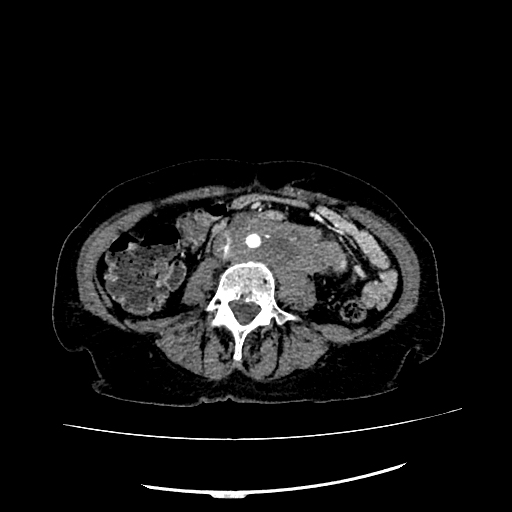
Picture 1: Axial slice of a contrast-enhanced CT, soft-tissue window (W 300, L 70).
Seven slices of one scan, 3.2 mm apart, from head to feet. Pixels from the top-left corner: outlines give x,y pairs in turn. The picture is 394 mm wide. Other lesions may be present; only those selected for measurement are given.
FINDINGS: Retroperitoneal mass: 9.0 × 3.9 cm, mean 70 HU; outline (256,213,271,221,314,227,321,231,321,239,338,244,341,260,333,270,313,274,302,271,279,272,265,259,232,260,228,257,227,246,230,225,240,214).
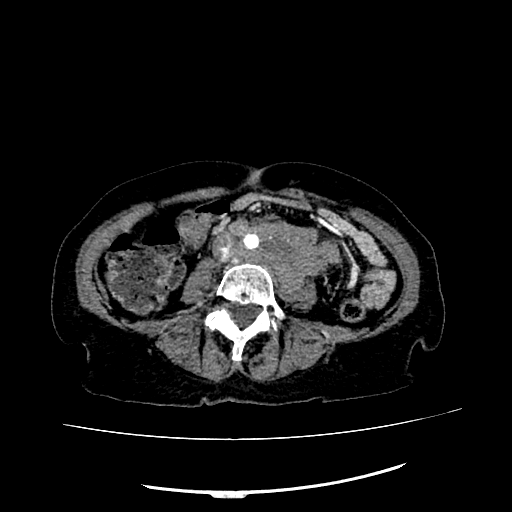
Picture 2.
FINDINGS: Retroperitoneal mass: 8.2 × 4.2 cm, averaging 75 HU; outline (262,220,312,230,316,242,332,245,338,256,324,270,309,272,297,279,285,279,272,267,241,260,233,251,235,242,248,232,249,224).
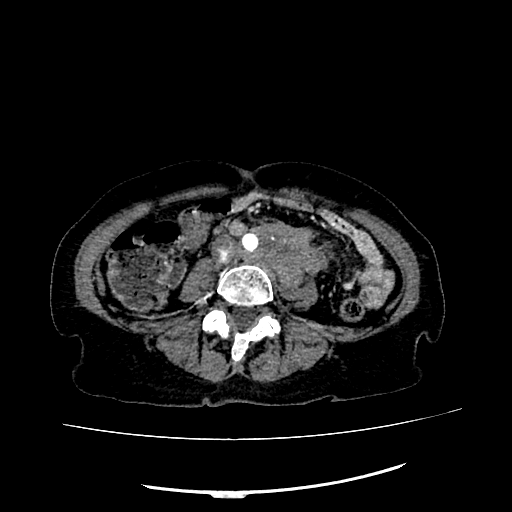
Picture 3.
FINDINGS: A retroperitoneal mass is seen (6.8 × 4.5 cm, averaging 60 HU); outline (265,223,278,223,309,229,311,239,308,245,311,247,321,245,330,255,321,268,305,272,298,283,286,284,280,280,277,272,249,261,243,257,242,251,244,249,252,252,259,243,252,232,252,228).
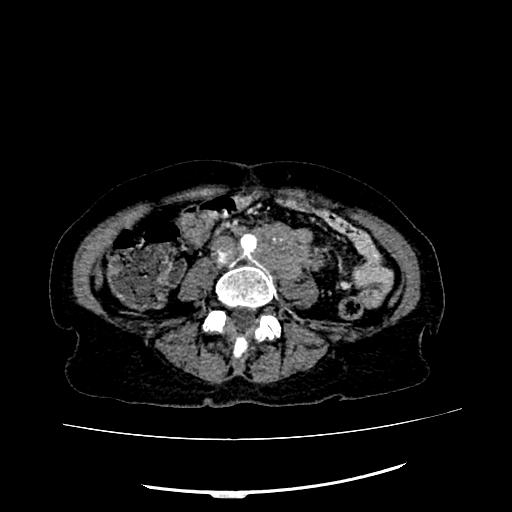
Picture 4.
FINDINGS: A retroperitoneal mass is seen (5.0 × 3.8 cm, mean 70 HU); outline (280,222,293,229,300,242,309,250,308,260,302,268,301,274,292,278,282,278,254,261,251,256,251,252,258,244,257,238,252,233,254,229).
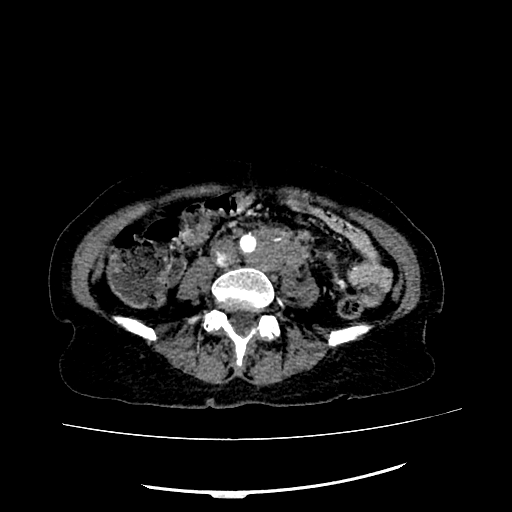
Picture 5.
FINDINGS: The picture shows the outer part of the retroperitoneal mass, 4.7 cm in long axis; outline (270,227,288,233,304,250,303,258,296,266,280,272,249,266,245,257,259,247,254,236,255,231).
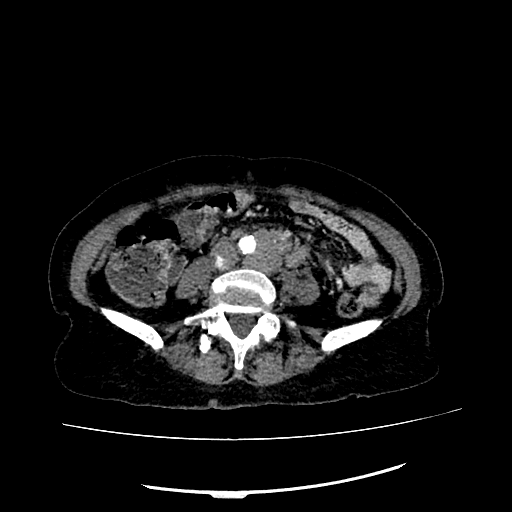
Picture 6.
FINDINGS: Edge of the retroperitoneal mass: 3.9 × 3.2 cm; outline (260,231,278,233,290,241,290,248,285,252,280,265,276,269,268,271,255,269,245,264,245,258,258,250,255,237).
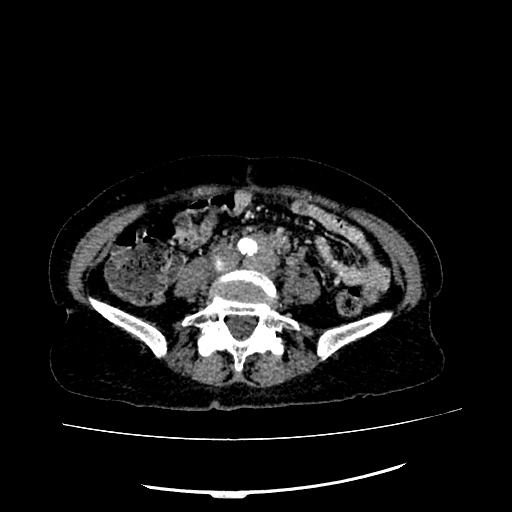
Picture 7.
FINDINGS: The edge of the retroperitoneal mass is seen (3.4 × 2.7 cm); outline (260,230,263,230,274,236,277,240,274,250,278,255,278,263,270,272,258,272,246,267,245,264,246,257,253,256,257,252,257,246,253,240,253,234,254,232).